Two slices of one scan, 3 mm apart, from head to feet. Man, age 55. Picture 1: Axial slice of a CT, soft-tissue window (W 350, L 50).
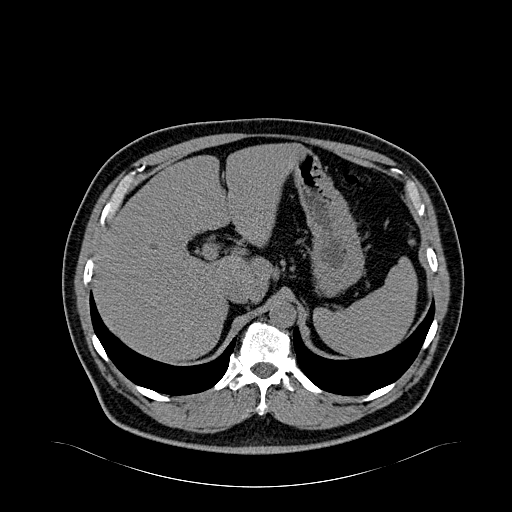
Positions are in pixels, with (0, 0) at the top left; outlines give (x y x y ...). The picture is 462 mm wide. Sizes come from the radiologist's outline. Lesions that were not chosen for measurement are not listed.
The outer part of the lymph node is seen (19 × 9 mm); outline (231 247 242 247 248 249 250 252 246 256 239 256 232 253 230 248).
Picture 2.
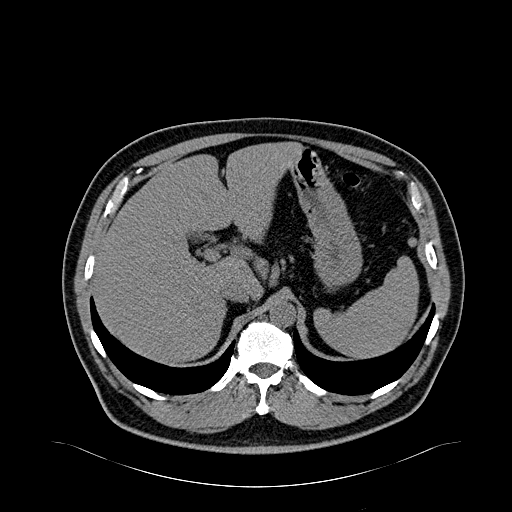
A lymph node is seen (25 × 11 mm, averaging 25 HU); outline (234 246 245 247 254 251 256 258 255 260 249 261 235 256 230 249).